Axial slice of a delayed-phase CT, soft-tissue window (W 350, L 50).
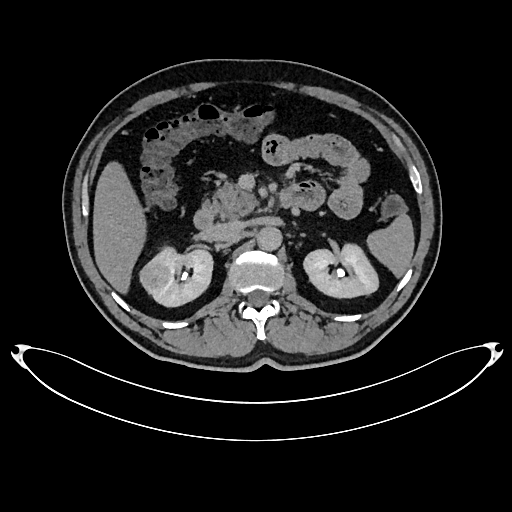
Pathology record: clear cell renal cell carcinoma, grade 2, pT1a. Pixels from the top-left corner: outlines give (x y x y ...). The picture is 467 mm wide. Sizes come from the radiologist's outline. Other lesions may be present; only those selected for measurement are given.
- Mass in the right kidney: 28 × 26 mm, about 85 HU; outline (156 262 161 263 168 268 170 273 170 278 168 283 159 290 149 290 142 284 140 273 149 264)